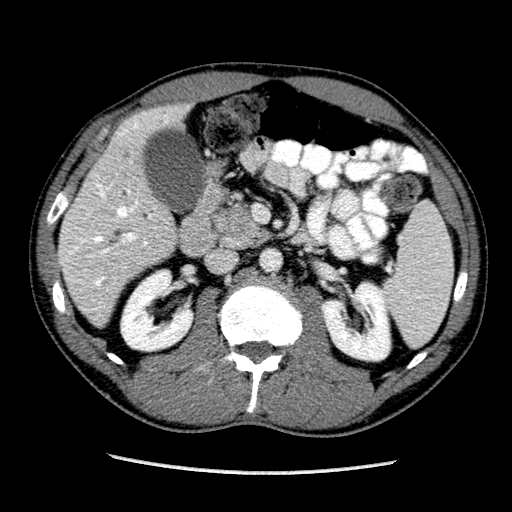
TECHNIQUE: Axial slice of a CT, soft-tissue window (W 300, L 70).
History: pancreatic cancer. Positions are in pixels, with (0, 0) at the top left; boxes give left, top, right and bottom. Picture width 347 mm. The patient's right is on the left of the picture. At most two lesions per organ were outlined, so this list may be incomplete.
FINDINGS: Pancreatic mass: 2.9 × 2.0 cm, about 100 HU; <box>211 206 251 236</box>.